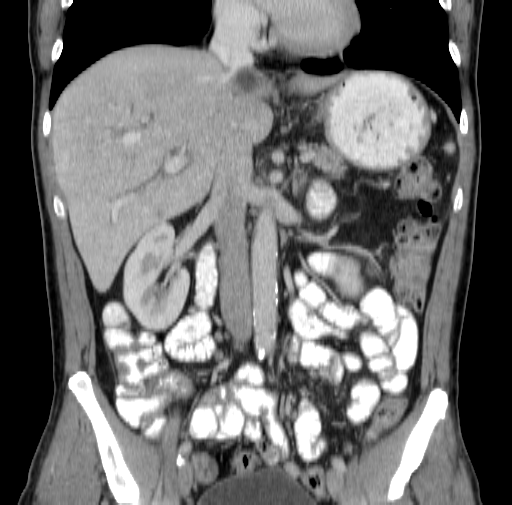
Coronal reformat of a contrast-enhanced CT, soft-tissue window (W 360, L 60).
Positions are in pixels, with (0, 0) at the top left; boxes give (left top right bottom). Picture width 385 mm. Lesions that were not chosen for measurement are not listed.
Measured lesion:
- Hepatic lesion: 22 × 19 mm, about 20 HU; box (234 66 259 92)